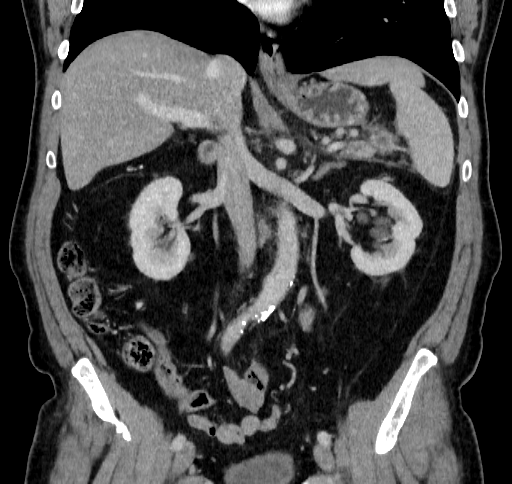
CT, coronal reformat, soft-tissue window (W 350, L 50).
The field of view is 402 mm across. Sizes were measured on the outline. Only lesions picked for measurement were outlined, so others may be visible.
- Region outlined for the tumor in the pancreas: 3.2 × 1.5 cm, mean 30 HU